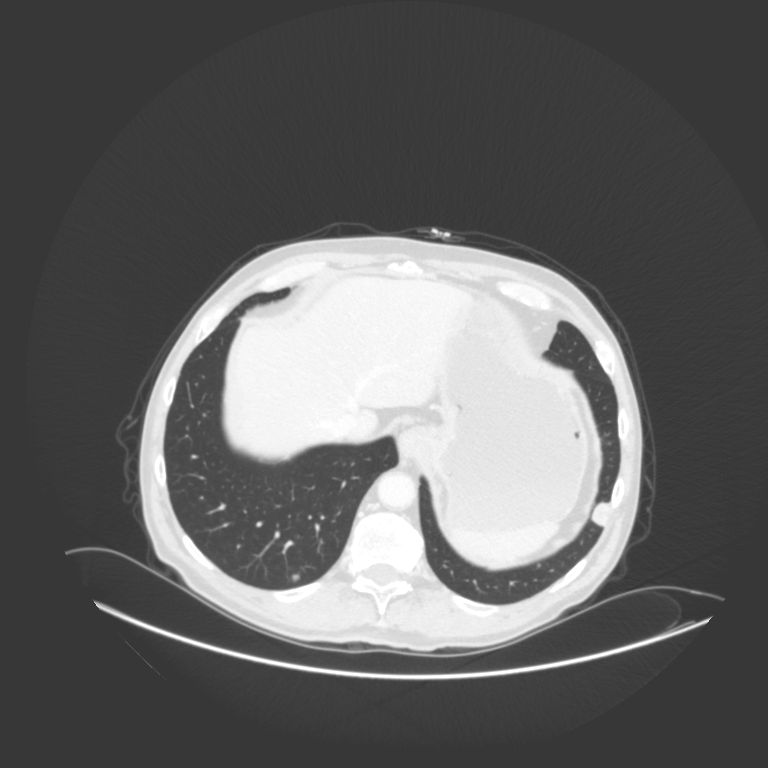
Picture 1: Axial slice of a CT through the chest, lung window (W 1500, L −600).
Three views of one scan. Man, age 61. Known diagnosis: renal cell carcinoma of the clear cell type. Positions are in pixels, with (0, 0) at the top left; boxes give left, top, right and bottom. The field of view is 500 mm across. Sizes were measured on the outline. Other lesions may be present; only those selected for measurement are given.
Lesion in the left lung (no. 1): 1.5 cm in long axis; <box>592 502 608 525</box>.
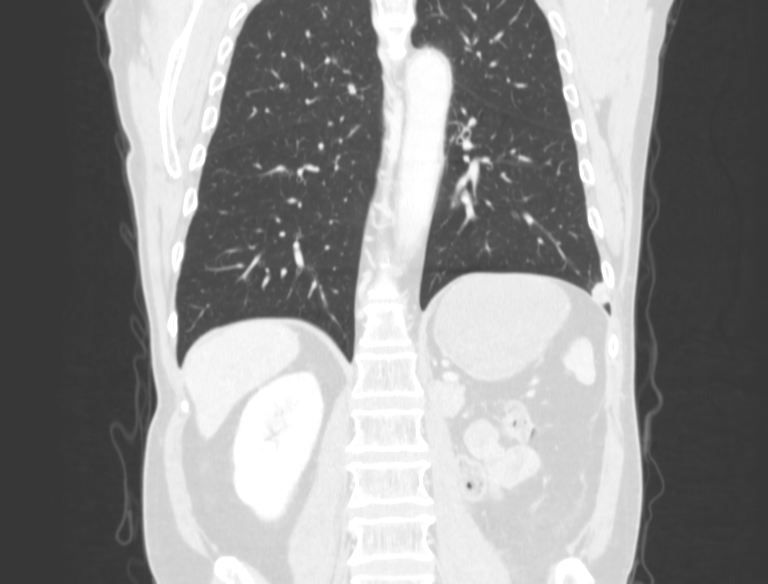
Picture 2: Coronal reformat of a CT, lung window (W 1500, L −600).
A lesion in the left lung (no. 1) is seen (1.4 × 1.0 cm); <box>592 283 609 303</box>.
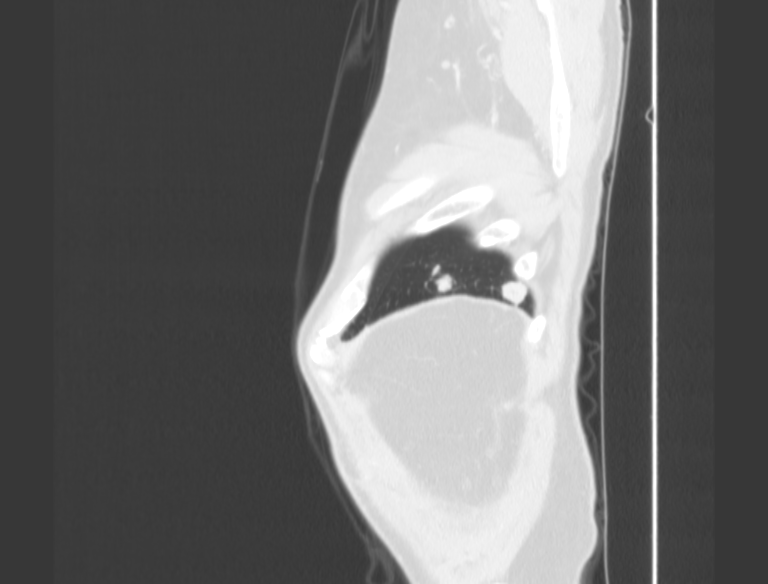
Picture 3: Sagittal reformat of a CT, lung window (W 1500, L −600).
A lesion in the left lung (no. 2) is seen (1.2 cm in long axis); <box>437 275 450 291</box>. A lesion in the left lung (no. 1) is seen (1.6 × 1.4 cm); <box>502 283 525 303</box>.
In three dimensions the lesion in the left lung (no. 1) is 1.5 × 1.0 × 1.4 cm (long axis, short axis, height), with a volume near 1.2 mL.